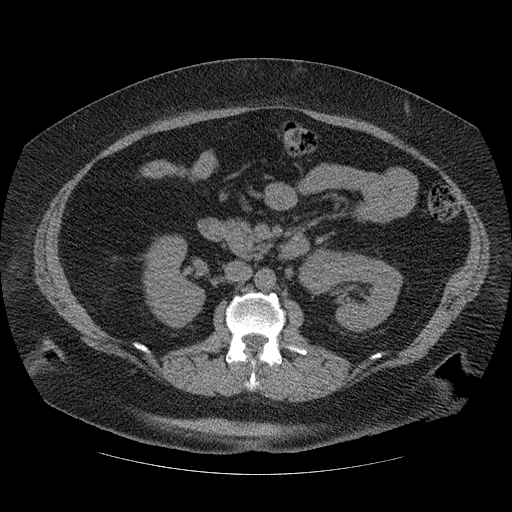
Picture 1: CT, axial slice, soft-tissue window (W 400, L 40).
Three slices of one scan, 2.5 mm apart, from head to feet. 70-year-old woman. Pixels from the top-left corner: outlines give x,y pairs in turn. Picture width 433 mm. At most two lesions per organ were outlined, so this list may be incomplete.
- Mass in the left kidney: 4.2 cm in long axis, mean 25 HU; outline (322,249,333,249,339,251,343,256,345,268,343,278,333,289,320,294,313,293,305,288,301,282,301,266,314,252)
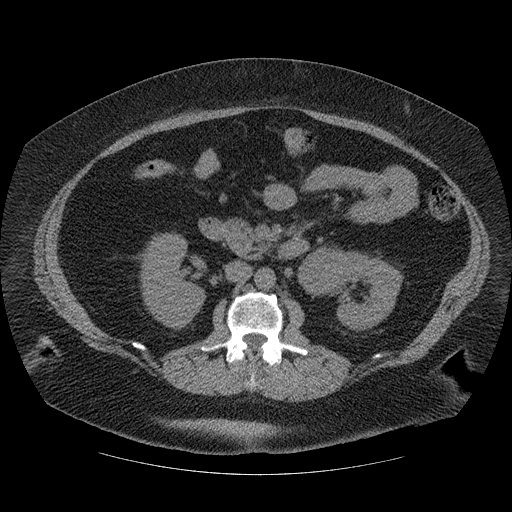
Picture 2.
- Mass in the left kidney: 4.7 × 3.9 cm, mean 30 HU; outline (321,247,334,247,341,249,345,254,347,263,346,276,342,286,337,290,324,295,314,295,305,290,300,282,298,272,304,258,310,252)
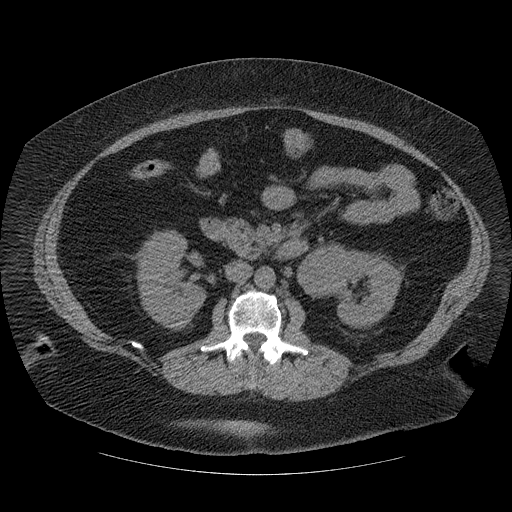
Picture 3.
- Mass in the left kidney: 4.9 × 4.1 cm, mean 30 HU; outline (337,244,347,254,348,272,344,284,339,290,327,296,319,297,309,294,297,279,300,264,308,253,318,247)
Pathology of the mass in the left kidney: clear cell renal cell carcinoma.